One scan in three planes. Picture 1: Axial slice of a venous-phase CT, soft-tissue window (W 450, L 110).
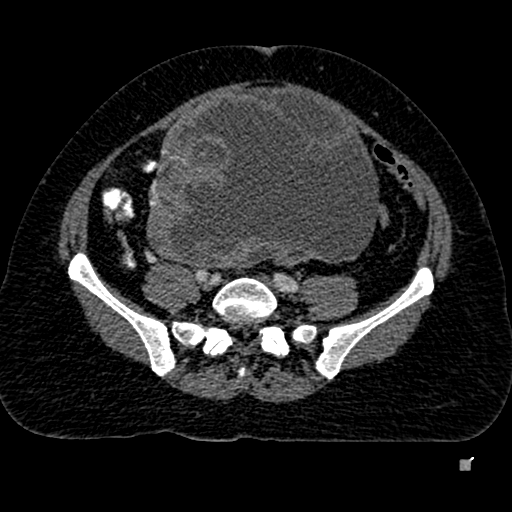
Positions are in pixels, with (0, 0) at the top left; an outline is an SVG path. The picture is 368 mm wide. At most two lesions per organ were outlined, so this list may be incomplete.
Uterus (wall and tumor together): 171 mm in long axis, mean 30 HU; outline M268 87L288 89L311 97L336 111L349 121L359 136L375 173L378 205L375 226L367 244L353 260L338 263L292 250L274 253L252 265L206 267L160 256L149 245L147 220L151 207L148 195L157 173L167 129L180 114L199 103L239 89Z.
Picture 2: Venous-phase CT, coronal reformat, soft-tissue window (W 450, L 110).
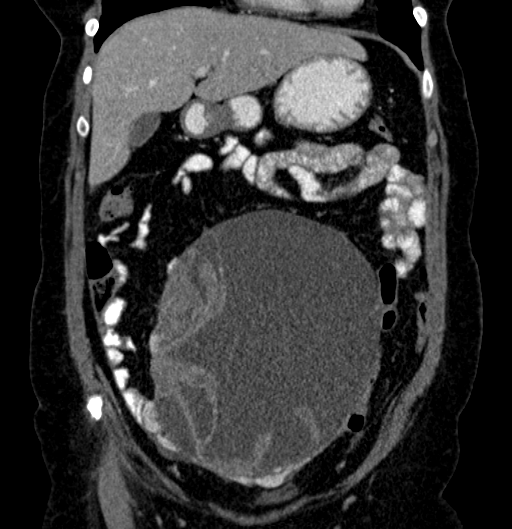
Uterus (wall and tumor together): 206 mm in long axis, averaging 30 HU; outline M258 210H281L343 234L342 236L361 252L372 271L378 288L382 318L371 371L355 407L336 437L302 466L301 472L272 488H247L213 474L193 461L165 458L152 442L153 436L142 415L143 407L155 398L149 340L156 322L159 302L169 270L203 231Z.
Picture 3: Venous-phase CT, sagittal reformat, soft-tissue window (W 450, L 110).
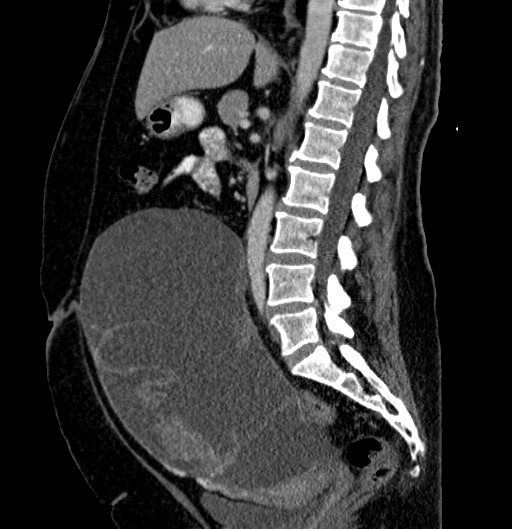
Uterus (wall and tumor together): 260 × 139 mm, about 25 HU; outline M150 207L196 209L208 212L225 226L229 227L234 234L238 235L245 251L247 308L252 317L253 323L257 327V339L260 340L261 347L268 357L280 369L300 400L320 415L321 418L326 419V421L320 423L318 426L320 427L319 429L323 430L326 433L325 435L330 437L331 439L328 442L336 448L342 459L343 465L347 466L351 475L356 479L346 489L348 491L340 498L342 500L335 504V507L326 513H314L318 510L316 507L281 510L276 507H269V504L257 503L252 500L233 499L230 496L222 495L217 490L202 488L197 482L196 476L169 472L165 465L146 450L126 428L110 403L100 382L94 356L84 333L80 307L85 270L95 241L94 240L97 238L96 237L100 236L99 233L106 230L111 224L138 210Z.
Whole uterus (wall and tumor together): 172 × 144 mm across and 225 mm from top to bottom; volume about 2800 mL.
Pathology of the tumor in the uterus: endometrioid adenocarcinoma of the endometrium.